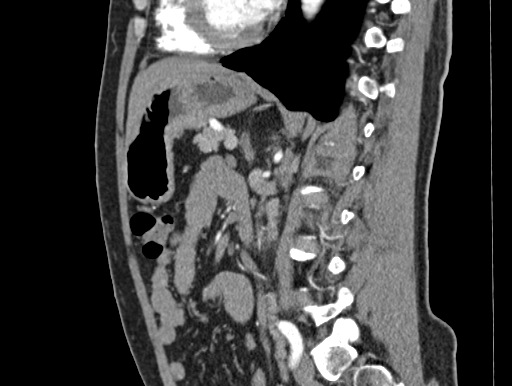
Contrast-enhanced CT (arterial phase), sagittal reformat, soft-tissue window.
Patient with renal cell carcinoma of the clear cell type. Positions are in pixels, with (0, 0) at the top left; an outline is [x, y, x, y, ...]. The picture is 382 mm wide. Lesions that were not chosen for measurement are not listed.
- Retroperitoneal lymph node: 22 × 12 mm; outline [285, 161, 290, 161, 291, 164, 290, 188, 282, 188, 276, 179]